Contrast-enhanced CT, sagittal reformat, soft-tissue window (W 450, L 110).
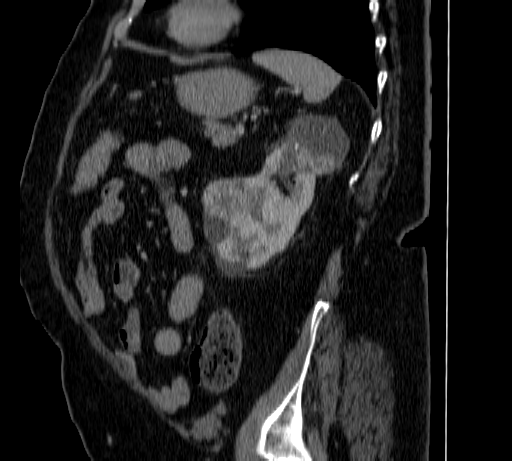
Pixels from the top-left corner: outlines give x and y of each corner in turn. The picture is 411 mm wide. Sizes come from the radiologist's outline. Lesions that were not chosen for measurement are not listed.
A mass in the left kidney is seen (56 × 50 mm); <outline>309 112 337 119 349 144 346 154 333 173 299 173 285 163 280 151 293 119</outline>.